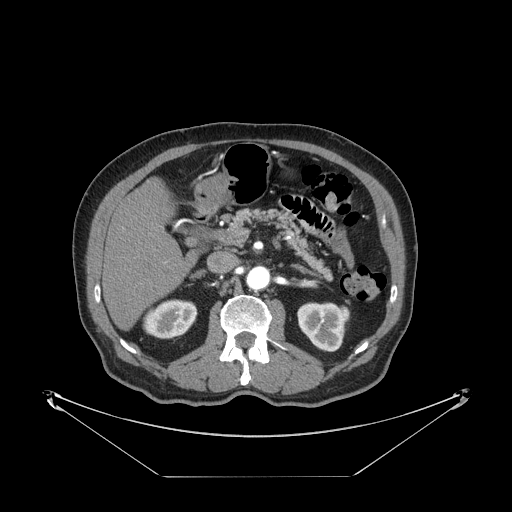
Picture 1: Contrast-enhanced CT, axial slice, soft-tissue window (W 400, L 40), mean of 5 thin slices.
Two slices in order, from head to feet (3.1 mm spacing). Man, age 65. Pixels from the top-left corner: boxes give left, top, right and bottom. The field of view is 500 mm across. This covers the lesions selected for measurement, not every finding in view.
FINDINGS: The picture shows a portal lymph node, 9 mm in short axis, averaging 65 HU; <box>185 237 198 246</box>.
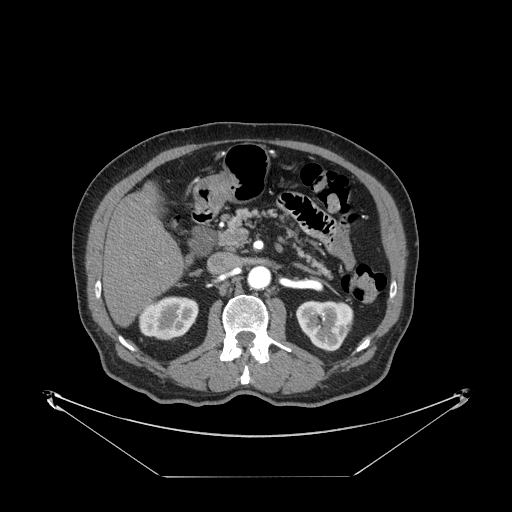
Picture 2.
FINDINGS: The outer part of the portal lymph node is seen (4 mm in short axis); <box>188 239 193 242</box>.